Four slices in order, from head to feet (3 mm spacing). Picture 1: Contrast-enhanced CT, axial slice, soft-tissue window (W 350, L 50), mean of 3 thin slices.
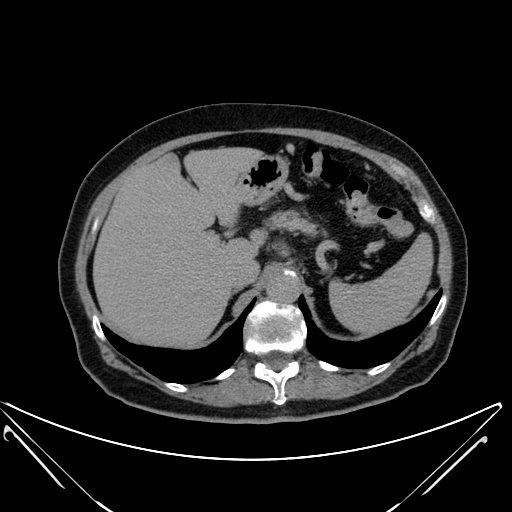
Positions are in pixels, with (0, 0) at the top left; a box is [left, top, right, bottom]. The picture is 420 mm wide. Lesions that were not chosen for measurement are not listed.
- Outer part of the region outlined for the mass in the pancreas: box [267, 220, 273, 226]
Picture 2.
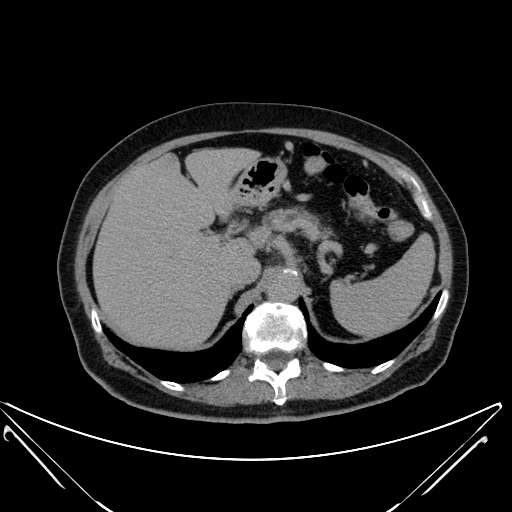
- Region outlined for the mass in the pancreas: box [263, 215, 274, 227]
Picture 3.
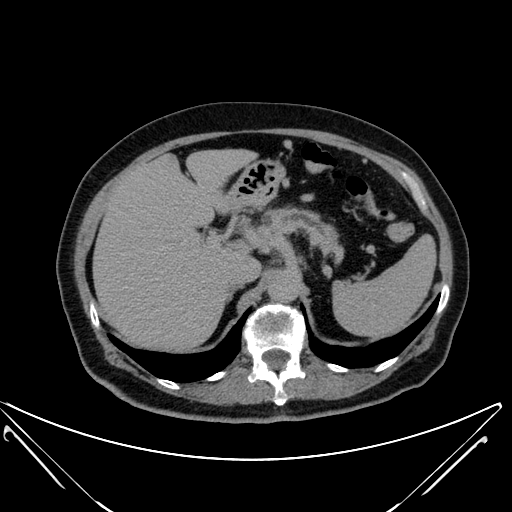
- Region outlined for the mass in the pancreas: box [261, 213, 273, 227]
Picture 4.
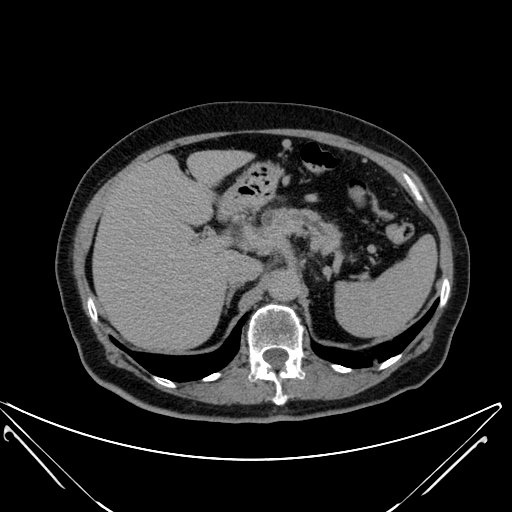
- Region outlined for the mass in the pancreas: box [262, 214, 273, 226]